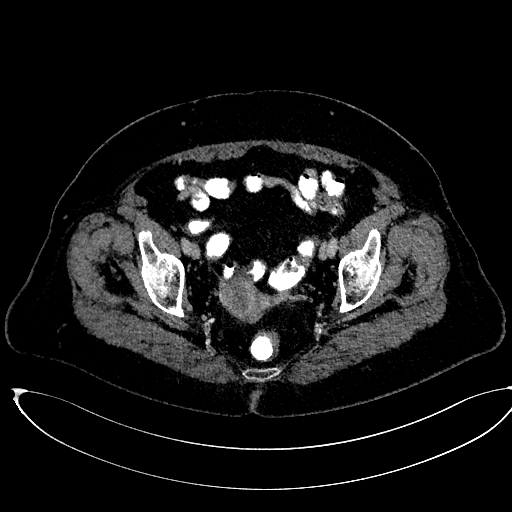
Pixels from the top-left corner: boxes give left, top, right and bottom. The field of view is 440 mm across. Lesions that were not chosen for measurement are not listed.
FINDINGS: Endometrial mass: 3.0 × 2.6 cm; <box>221 278 251 310</box>.
IMPRESSION: Tissue diagnosis of the endometrial mass: endometrial carcinoma, endometrioid type.
Venous-phase CT, axial slice, soft-tissue window (W 300, L 70).